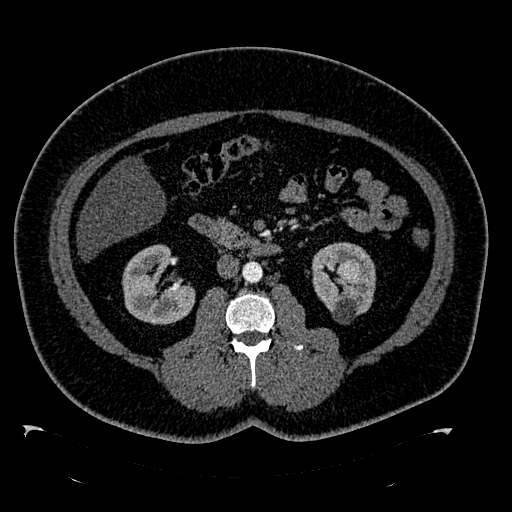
Picture 1: Contrast-enhanced CT, axial slice, soft-tissue window (W 400, L 90), mean of 3 thin slices.
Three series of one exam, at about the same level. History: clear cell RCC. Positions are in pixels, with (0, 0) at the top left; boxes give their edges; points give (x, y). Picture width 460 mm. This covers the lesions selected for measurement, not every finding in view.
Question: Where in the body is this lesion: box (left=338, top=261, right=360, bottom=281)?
Answer: Left renal mass, 22 × 18 mm, mean 145 HU.
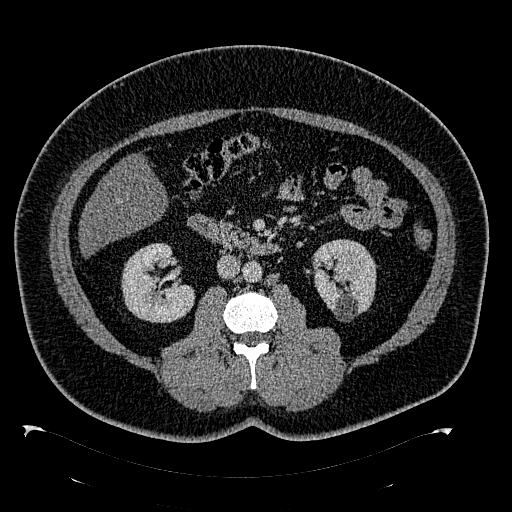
Picture 2: Axial slice of a contrast-enhanced CT (venous phase), soft-tissue window (W 350, L 50), mean of 3 thin slices.
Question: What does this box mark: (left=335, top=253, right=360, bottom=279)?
Answer: Left renal mass, 26 × 24 mm, mean 90 HU.
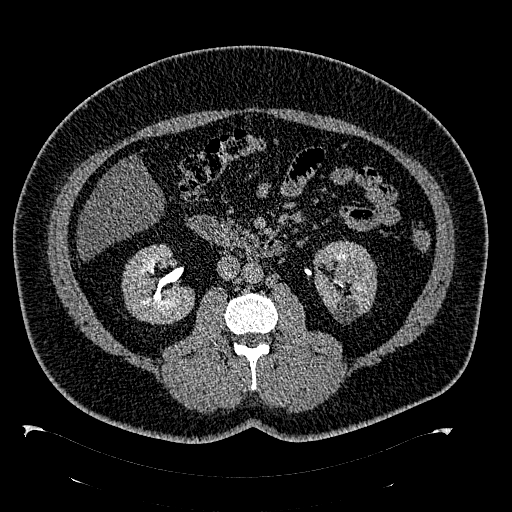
Picture 3: Contrast-enhanced CT (delayed phase), axial slice, soft-tissue window (W 350, L 50).
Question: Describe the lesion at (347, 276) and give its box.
Answer: Left renal mass, 26 × 25 mm, mean 55 HU; box (left=338, top=255, right=365, bottom=282).
The left renal mass measures 145 HU on picture 1, 90 HU on picture 2 (venous phase) and 55 HU on picture 3 (delayed phase).